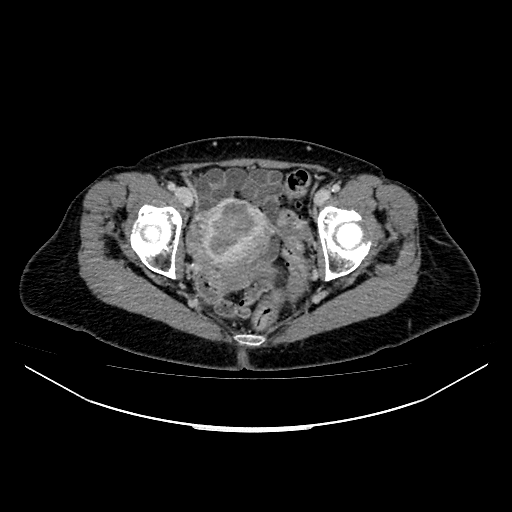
Axial slice of a contrast-enhanced CT (venous phase), soft-tissue window (W 350, L 50), mean of 3 thin slices.
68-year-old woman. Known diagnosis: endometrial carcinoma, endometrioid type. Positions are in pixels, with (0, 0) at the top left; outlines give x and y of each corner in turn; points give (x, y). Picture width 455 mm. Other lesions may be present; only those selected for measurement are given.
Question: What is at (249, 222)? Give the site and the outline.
Answer: Uterus with the tumor inside it, 63 × 61 mm, mean 80 HU; <outline>225 199 244 200 253 205 265 219 265 242 232 262 218 264 210 261 199 231 200 216</outline>.